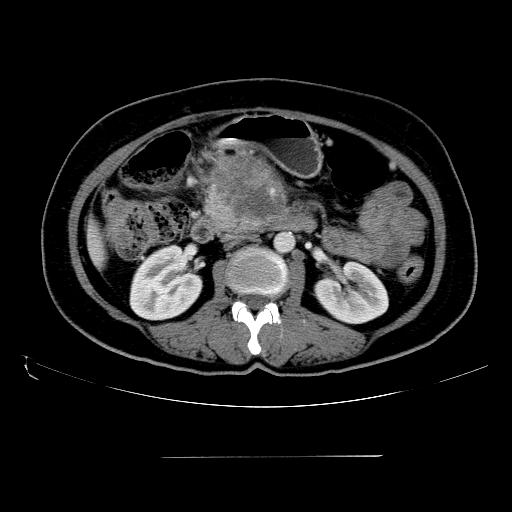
Contrast-enhanced CT, axial slice, soft-tissue window (W 300, L 70), mean of 3 thin slices.
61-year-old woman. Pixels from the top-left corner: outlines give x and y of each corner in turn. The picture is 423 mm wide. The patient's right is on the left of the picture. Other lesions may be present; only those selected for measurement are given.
The picture shows a pancreatic head mass, 76 mm in long axis; <outline>221 150 228 156 245 152 270 167 282 185 286 198 284 216 252 230 226 229 212 222 205 212 204 204 216 152</outline>.
Tissue diagnosis of the pancreatic head mass: ductal adenocarcinoma of the pancreas.